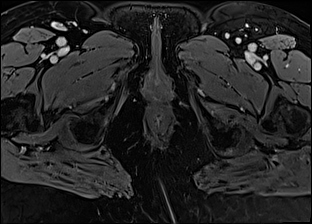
Picture 1: Axial slice of a post-contrast fat-suppressed T1-weighted MRI.
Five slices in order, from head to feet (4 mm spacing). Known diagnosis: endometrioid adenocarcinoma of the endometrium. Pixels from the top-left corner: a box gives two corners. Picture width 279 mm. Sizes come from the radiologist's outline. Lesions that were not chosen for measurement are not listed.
- Right inguinal lymph node: 7 mm in short axis; box x1=51 y1=21 x2=67 y2=30
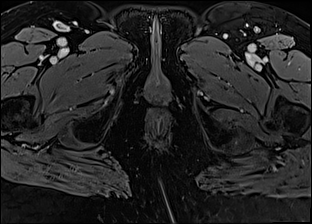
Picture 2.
- Right inguinal lymph node: 9 mm in short axis; box x1=52 y1=20 x2=70 y2=31
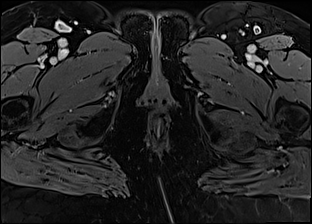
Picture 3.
- Right inguinal lymph node: 17 × 11 mm; box x1=54 y1=19 x2=71 y2=32
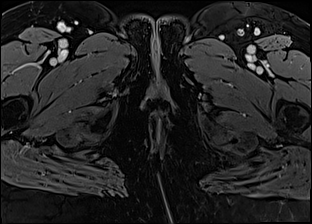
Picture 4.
- Right inguinal lymph node: 14 × 9 mm; box x1=57 y1=21 x2=70 y2=32
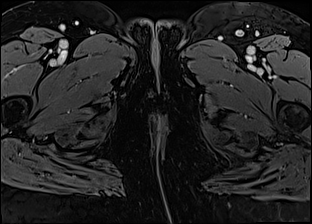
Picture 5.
- Edge of the right inguinal lymph node: 6 mm in short axis; box x1=59 y1=24 x2=65 y2=31